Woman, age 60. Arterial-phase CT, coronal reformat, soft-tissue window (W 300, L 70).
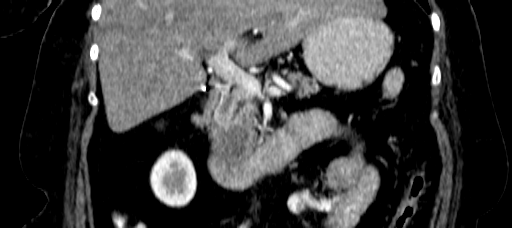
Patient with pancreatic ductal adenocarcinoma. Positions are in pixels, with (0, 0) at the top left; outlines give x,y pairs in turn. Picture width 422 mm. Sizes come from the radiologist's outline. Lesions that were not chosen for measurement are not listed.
Mass in the head of the pancreas: 4.5 × 3.6 cm; outline (218,122,245,122,252,126,255,143,252,150,249,151,248,159,235,170,225,170,218,165,210,139,215,136,214,132).